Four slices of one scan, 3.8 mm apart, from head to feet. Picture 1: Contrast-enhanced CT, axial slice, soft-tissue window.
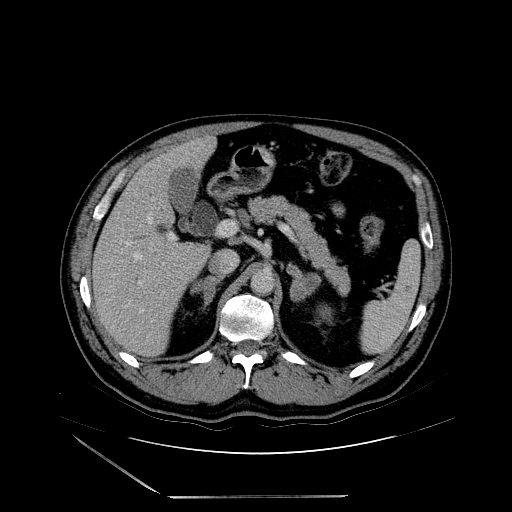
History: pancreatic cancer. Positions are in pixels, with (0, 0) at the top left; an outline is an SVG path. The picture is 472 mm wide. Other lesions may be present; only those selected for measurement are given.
The whole adrenal gland is seen (2.9 × 2.5 cm); outline M208 276L214 277L216 282L215 293L208 304L204 305L203 291L201 290H198L193 295H189V287L193 282Z. Mass in the left adrenal gland: 3.5 × 2.0 cm; outline M311 273L318 275L320 282L315 290L299 299L290 300L291 280Z.
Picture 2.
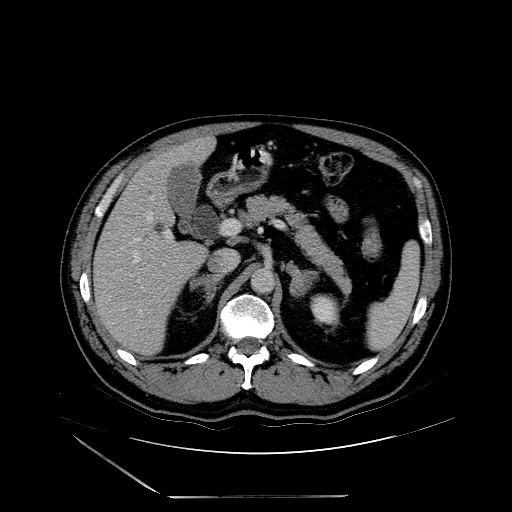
The whole adrenal gland is seen (3.2 × 2.7 cm); outline M219 274L220 275L214 286V294L210 303L206 305L205 301L204 287L200 286L194 290H189L188 286L189 282L196 277Z. A mass in the left adrenal gland is seen (3.3 cm in long axis); outline M307 271H315L319 272V276L318 280L311 288L304 293L297 296H294L291 295V286L293 279L295 277Z.
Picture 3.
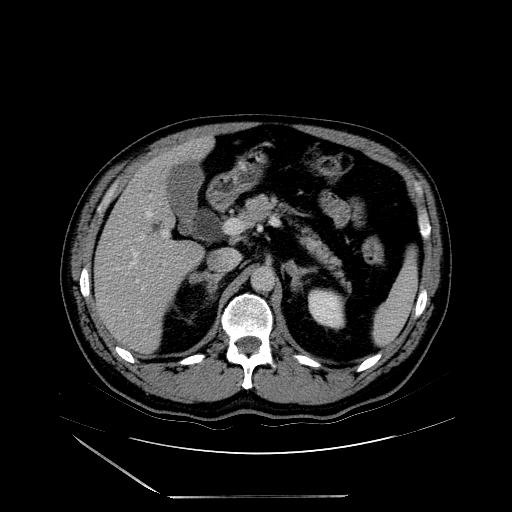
The picture shows the whole adrenal gland, 2.6 × 1.8 cm; outline M201 272L211 273L216 278V287L211 293H207L206 282L191 283L189 281L190 276Z. A mass in the left adrenal gland is seen (3.0 × 0.8 cm); outline M306 268H316V272L303 275L294 288H291L290 281L299 270Z.
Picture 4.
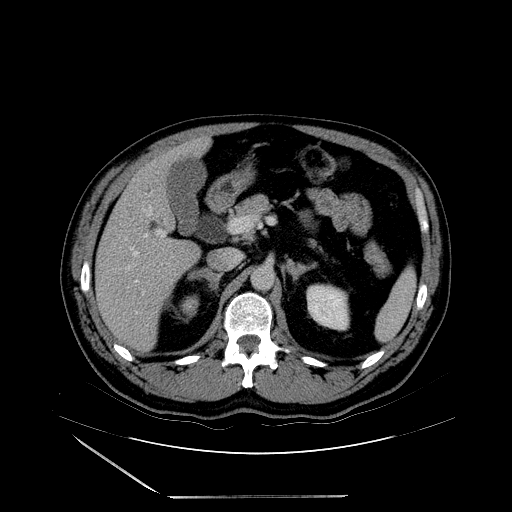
The picture shows the whole adrenal gland, 3.2 × 1.6 cm; outline M208 269L216 274L218 279V286L210 290L206 279L199 278L189 280L185 276L186 274L196 270Z.